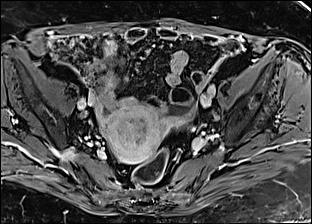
Axial slice of a post-contrast fat-suppressed T1-weighted MRI.
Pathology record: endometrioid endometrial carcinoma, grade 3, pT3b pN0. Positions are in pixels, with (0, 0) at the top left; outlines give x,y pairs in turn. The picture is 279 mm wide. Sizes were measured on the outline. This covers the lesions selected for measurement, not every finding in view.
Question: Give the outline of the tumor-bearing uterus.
Answer: Outline (143,105,158,115,164,134,152,157,135,163,125,163,111,150,103,132,103,121,123,107), 56 × 53 mm.